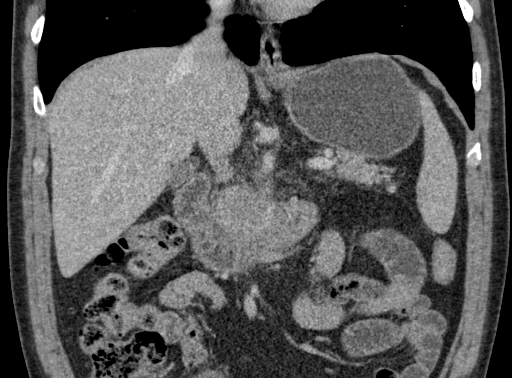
Venous-phase CT, coronal reformat, soft-tissue window (W 400, L 40).
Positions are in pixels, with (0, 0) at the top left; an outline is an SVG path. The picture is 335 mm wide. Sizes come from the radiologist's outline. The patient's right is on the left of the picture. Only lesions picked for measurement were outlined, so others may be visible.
- Tumor in the head of the pancreas: 5.6 cm in long axis; outline M229 186H237L245 190L242 192L276 199L274 201L285 209L281 213L286 216L282 220L275 221L273 223L278 224L268 225L269 231L260 241L230 243L224 231L204 223L210 218L206 215L212 210L201 207L214 204L218 198V193Z
Pathology of the tumor in the head of the pancreas: pancreatic ductal adenocarcinoma.